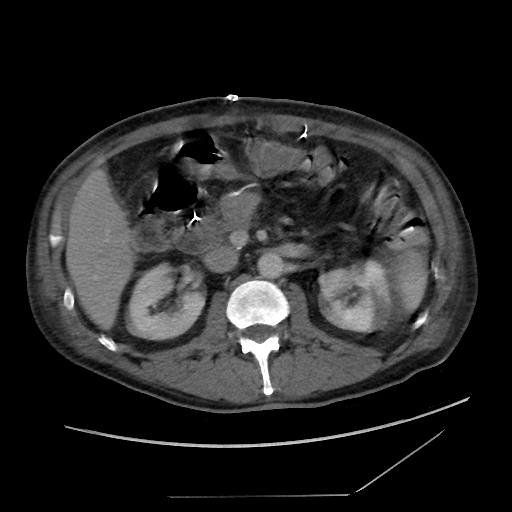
Picture 1: Axial slice of a contrast-enhanced CT, soft-tissue window (W 450, L 110).
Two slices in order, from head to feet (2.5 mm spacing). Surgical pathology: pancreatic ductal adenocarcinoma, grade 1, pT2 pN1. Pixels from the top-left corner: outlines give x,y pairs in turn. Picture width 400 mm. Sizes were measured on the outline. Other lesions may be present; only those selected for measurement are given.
[{"finding": "pancreatic mass", "details": "36 × 29 mm, mean 75 HU", "outline": "(252,191,259,192,262,199,257,207,249,226,243,229,228,227,221,210,224,198,236,193)"}]
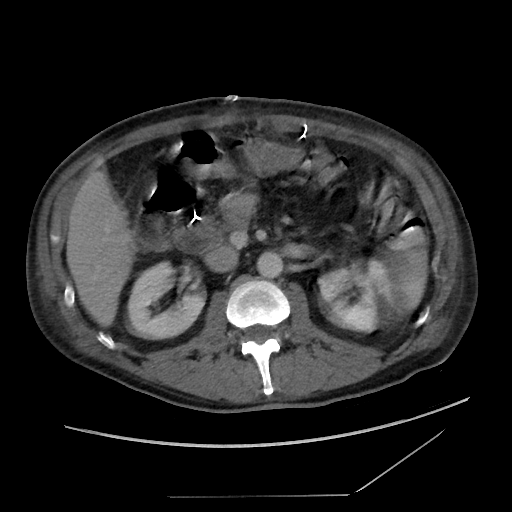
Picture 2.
[{"finding": "pancreatic mass", "details": "32 × 27 mm, mean 75 HU", "outline": "(253,194,257,196,259,200,252,207,251,218,248,227,242,229,236,229,226,223,221,213,221,209,228,198,235,195)"}]